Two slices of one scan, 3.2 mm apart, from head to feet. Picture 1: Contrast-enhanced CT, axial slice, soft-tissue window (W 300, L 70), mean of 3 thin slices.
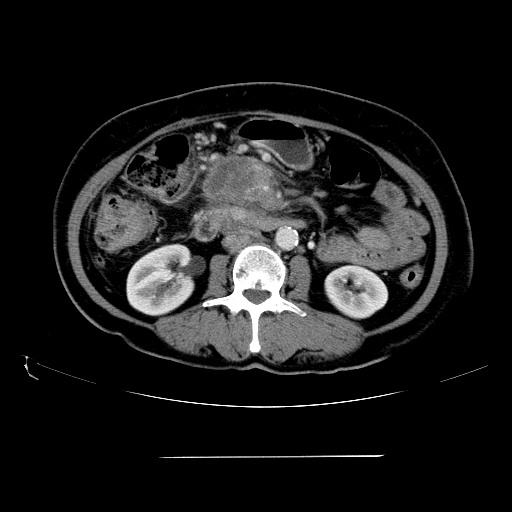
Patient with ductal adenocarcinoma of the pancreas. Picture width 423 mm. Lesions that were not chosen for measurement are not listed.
Measured lesion:
- Pancreatic head mass: 66 × 53 mm
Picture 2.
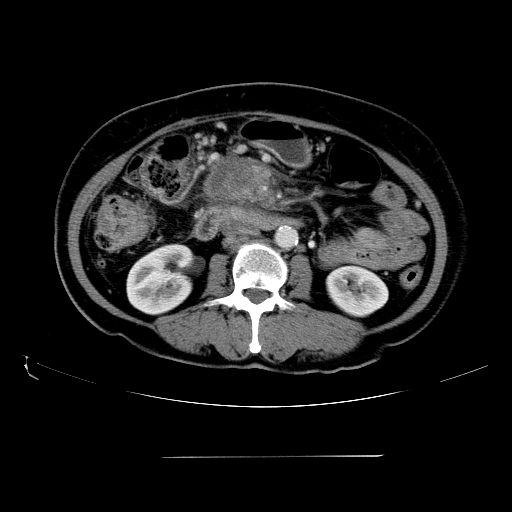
| Finding | Details |
|---|---|
| Pancreatic head mass (part 1 of 2) | 62 mm in long axis |
| Pancreatic head mass (part 2 of 2) | 24 × 10 mm |